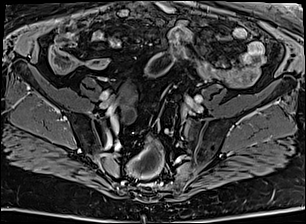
TECHNIQUE: Axial slice of a post-contrast fat-suppressed T1-weighted MRI.
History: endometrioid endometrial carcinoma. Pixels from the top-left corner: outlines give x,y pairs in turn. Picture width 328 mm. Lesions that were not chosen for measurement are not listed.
FINDINGS: Edge of the lesion in the right ovary: 47 × 21 mm; outline (126,81,134,83,137,92,134,107,137,114,136,118,128,124,121,121,120,108,117,100,120,87).